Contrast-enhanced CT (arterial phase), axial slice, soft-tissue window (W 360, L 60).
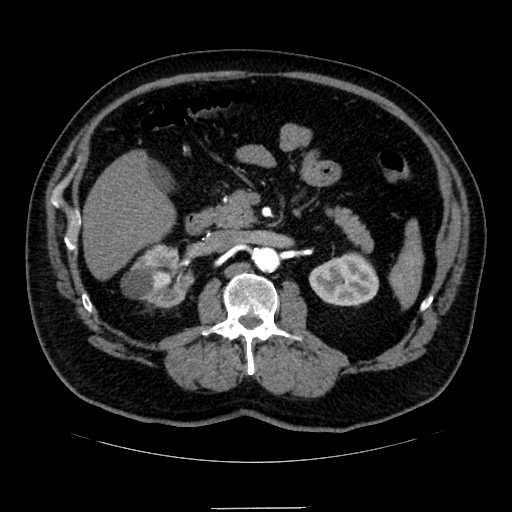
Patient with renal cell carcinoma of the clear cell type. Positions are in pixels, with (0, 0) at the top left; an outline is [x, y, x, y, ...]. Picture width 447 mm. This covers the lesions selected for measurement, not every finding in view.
- Right renal mass: 30 × 26 mm, about 10 HU; outline [146, 269, 151, 272, 152, 276, 150, 291, 137, 298, 125, 295, 121, 287, 121, 280, 123, 275, 130, 270]
- Edge of the region outlined for the mass in the right kidney: outline [157, 272, 167, 273, 170, 278, 168, 284, 158, 289, 153, 289, 154, 274]